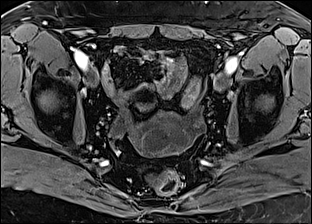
Picture 1: Axial slice of a post-contrast fat-suppressed T1-weighted MRI.
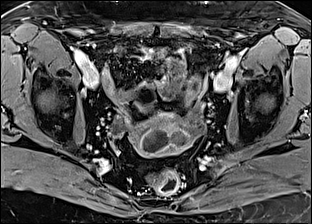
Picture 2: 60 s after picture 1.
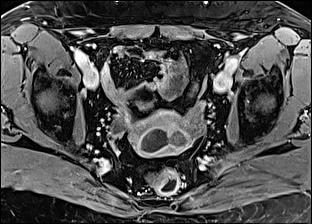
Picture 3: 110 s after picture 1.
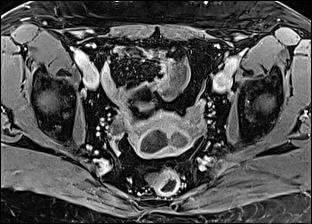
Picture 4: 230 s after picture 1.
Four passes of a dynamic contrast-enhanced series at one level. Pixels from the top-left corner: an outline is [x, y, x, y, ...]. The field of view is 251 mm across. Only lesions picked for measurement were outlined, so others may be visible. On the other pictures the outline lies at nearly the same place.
- Tumor-bearing uterus: 5.2 cm in long axis; outline [157, 111, 175, 113, 189, 122, 192, 139, 189, 147, 179, 154, 142, 158, 135, 152, 129, 140, 129, 127]
Compared with picture 1, the tumor-bearing uterus has a signal of 1.6× on picture 2, 1.7× on picture 3 and 1.8× on picture 4.
Pathology of the tumor in the uterus: endometrioid adenocarcinoma of the endometrium.